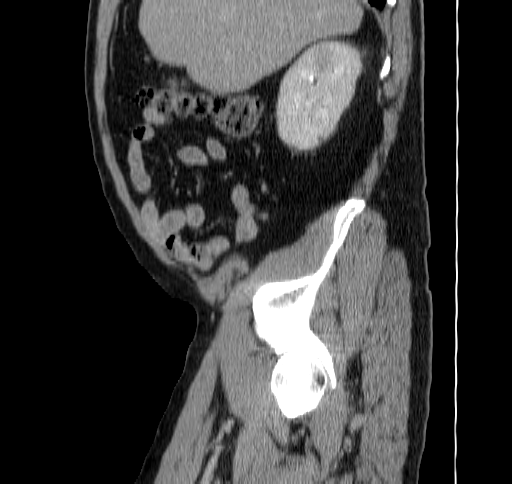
Contrast-enhanced CT (delayed phase), sagittal reformat, soft-tissue window (W 350, L 50).
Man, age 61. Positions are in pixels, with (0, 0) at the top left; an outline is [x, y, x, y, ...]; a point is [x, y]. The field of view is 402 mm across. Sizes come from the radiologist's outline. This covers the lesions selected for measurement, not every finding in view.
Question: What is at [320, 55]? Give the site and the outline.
Answer: Right renal mass, 2.6 × 2.0 cm; outline [316, 45, 332, 45, 335, 65, 324, 75, 319, 75, 313, 65, 311, 55].
The right renal mass proved to be renal cell carcinoma of the clear cell type.